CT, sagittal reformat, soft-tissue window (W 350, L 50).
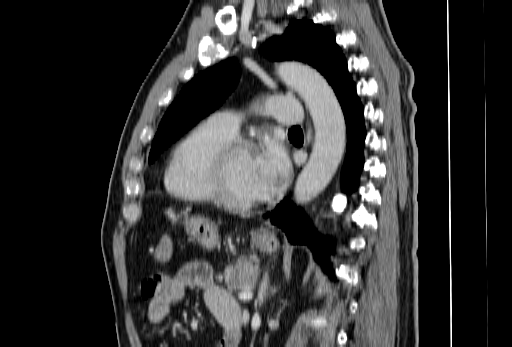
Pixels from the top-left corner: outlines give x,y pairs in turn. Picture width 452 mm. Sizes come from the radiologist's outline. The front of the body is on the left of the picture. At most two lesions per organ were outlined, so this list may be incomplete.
- Mass in the body of the pancreas: 34 × 23 mm; outline (236,265,257,266,252,274,257,281,249,288,230,288,224,283,227,272)
The mass in the body of the pancreas proved to be pancreatic ductal adenocarcinoma.